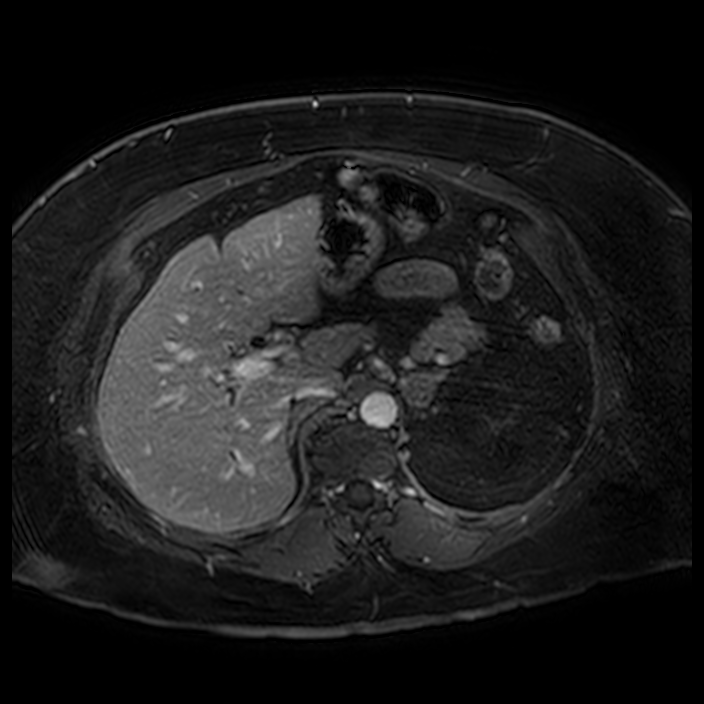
Picture 1: Post-contrast fat-suppressed T1-weighted MRI, axial slice.
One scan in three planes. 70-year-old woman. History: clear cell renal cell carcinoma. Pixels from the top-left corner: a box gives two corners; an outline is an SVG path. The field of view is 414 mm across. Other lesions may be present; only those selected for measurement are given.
The picture shows a lesion in the left adrenal gland, 22 mm in long axis; outline M410 374H428L433 377L435 382L436 391L431 402L426 406L419 407L411 405L405 401L403 397L402 384Z.
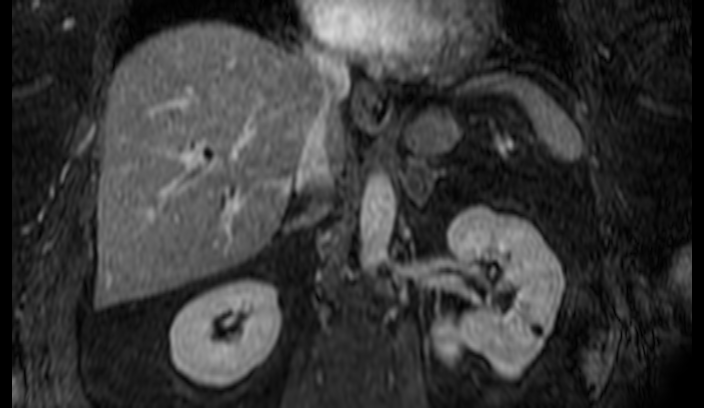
Picture 2: Post-contrast fat-suppressed T1-weighted MRI, coronal reformat.
Lesion in the left adrenal gland: 26 × 18 mm; outline M411 163H424L433 179V188L421 205L413 200L404 190L402 179Z. The outer part of the tumor in the left kidney is seen (24 × 16 mm); outline M436 324H451L457 330L458 347L456 355L452 361H443L439 351L434 348L432 329Z.
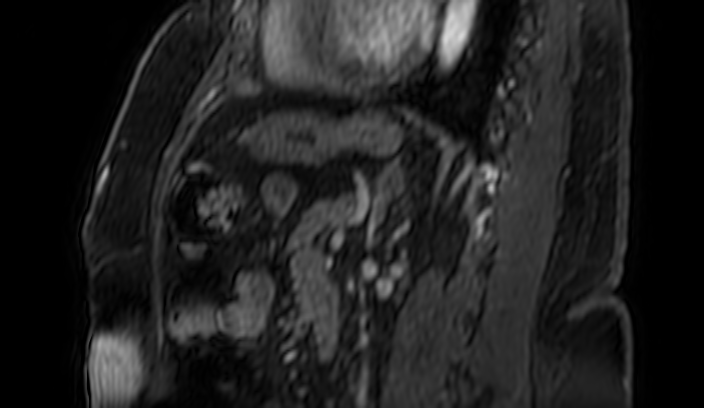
Picture 3: Post-contrast fat-suppressed T1-weighted MRI, sagittal reformat.
Outer part of the tumor in the left kidney: 6 × 1 mm; box x1=357 y1=314 x2=367 y2=315. A lesion in the left adrenal gland is seen (25 mm in long axis); outline M390 163H396L400 169L404 179L403 190L387 203H383L376 199V187L378 179Z.
Over the whole scan the lesion in the left adrenal gland measures 22 × 21 mm across and 26 mm from top to bottom, about 5.5 mL.